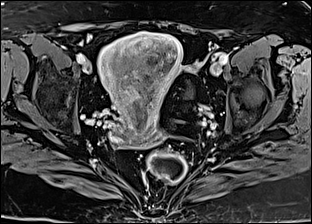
Picture 1: Post-contrast fat-suppressed T1-weighted MRI, axial slice.
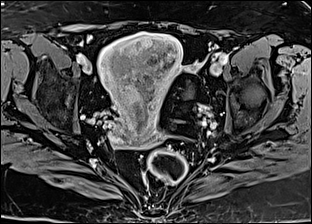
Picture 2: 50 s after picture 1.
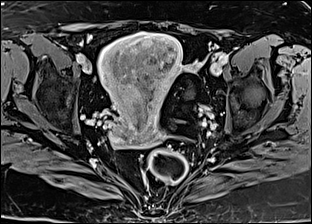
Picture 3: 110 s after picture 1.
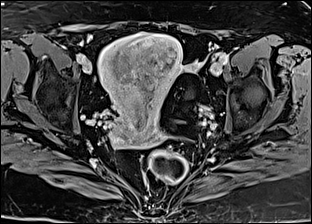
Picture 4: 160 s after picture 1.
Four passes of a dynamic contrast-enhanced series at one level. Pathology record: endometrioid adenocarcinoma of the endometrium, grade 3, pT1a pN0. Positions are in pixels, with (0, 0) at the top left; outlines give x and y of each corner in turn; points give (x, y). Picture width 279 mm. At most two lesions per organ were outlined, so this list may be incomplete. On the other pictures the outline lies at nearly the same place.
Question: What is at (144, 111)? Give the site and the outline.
Answer: Uterus (wall and tumor together), 97 × 72 mm; <outline>140 32 166 34 180 44 180 67 163 99 152 131 143 138 135 138 128 134 101 82 98 57 106 45 118 39</outline>.